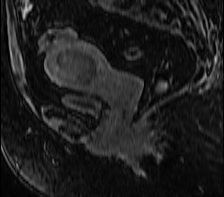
Sagittal reformat of a post-contrast fat-suppressed T1-weighted MRI.
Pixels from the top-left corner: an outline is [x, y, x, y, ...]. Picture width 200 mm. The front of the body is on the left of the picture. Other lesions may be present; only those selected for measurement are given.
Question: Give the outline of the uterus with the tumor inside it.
Answer: Outline [78, 36, 95, 45, 111, 66, 123, 72, 119, 79, 123, 84, 113, 88, 118, 93, 93, 95, 58, 86, 44, 68, 48, 47, 57, 38], 75 × 48 mm.
The tumor in the uterus proved to be endometrioid adenocarcinoma of the endometrium.